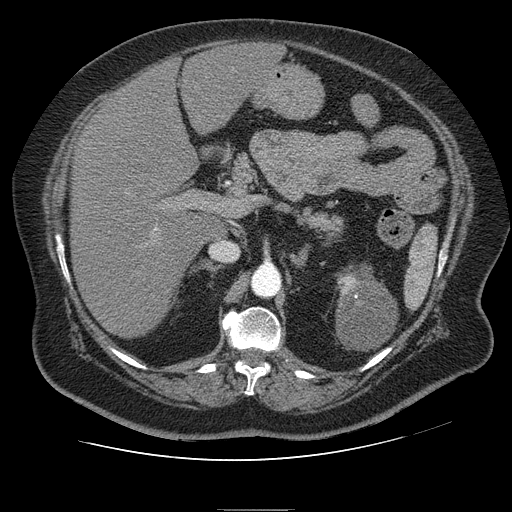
Picture 1: Axial slice of a contrast-enhanced CT, soft-tissue window.
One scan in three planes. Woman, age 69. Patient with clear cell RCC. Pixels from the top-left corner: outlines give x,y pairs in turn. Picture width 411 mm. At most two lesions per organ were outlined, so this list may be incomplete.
- Left renal mass: 59 × 50 mm; outline (358,280,373,280,382,284,392,294,397,306,397,316,389,338,370,351,358,351,346,347,336,338,335,311,338,298,347,285)
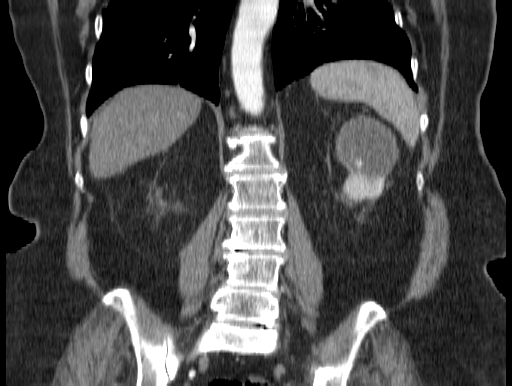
Picture 2: Coronal reformat of a contrast-enhanced CT, soft-tissue window.
- Left renal mass: 56 mm in long axis; outline (355,115,370,116,394,134,397,147,394,163,380,180,360,179,341,160,335,148,338,131,344,121)
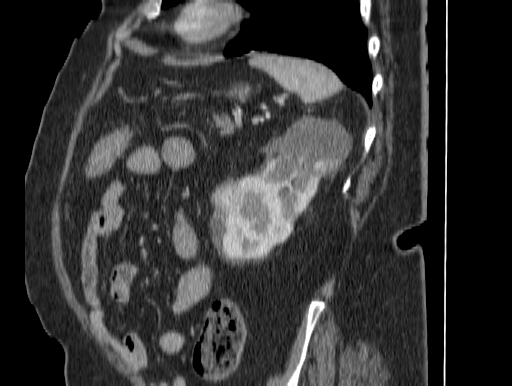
Picture 3: Sagittal reformat of a contrast-enhanced CT, soft-tissue window (W 400, L 40).
- Left renal mass: 77 mm in long axis; outline (315,115,338,121,347,130,351,148,343,163,329,176,314,180,264,179,268,176,271,163,279,154,286,132,301,116)
In three dimensions the left renal mass is 62 × 50 mm across and 52 mm from top to bottom, with a volume near 83 mL.